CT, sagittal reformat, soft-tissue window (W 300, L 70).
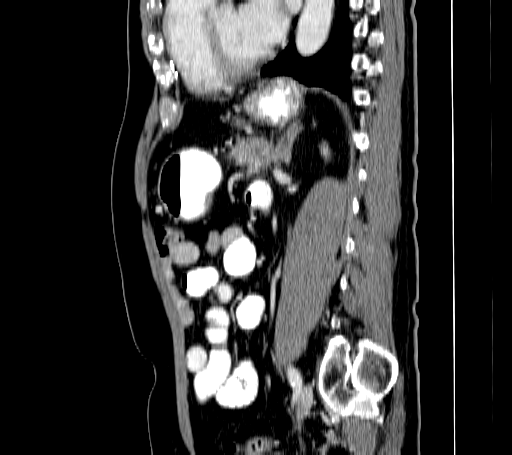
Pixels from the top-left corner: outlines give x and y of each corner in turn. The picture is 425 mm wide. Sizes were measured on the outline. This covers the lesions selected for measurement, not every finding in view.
[{"finding": "pancreatic mass", "details": "39 × 30 mm, mean 85 HU", "outline": "<outline>247 137 261 137 273 145 268 150 281 153 270 161 255 163 262 168 256 172 247 172 249 163 239 161 235 153</outline>"}]
The pancreatic mass proved to be pancreatic ductal adenocarcinoma.